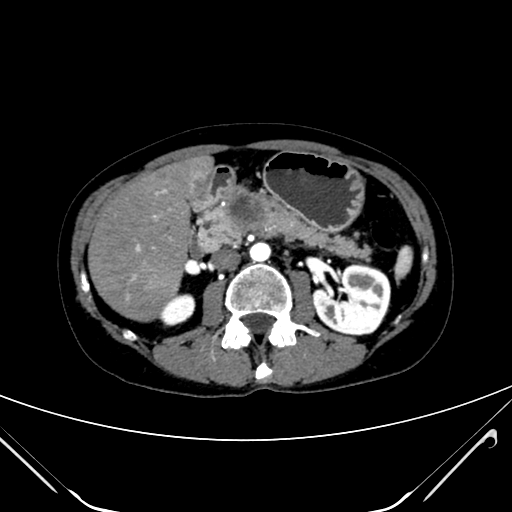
Picture 1: Axial slice of a contrast-enhanced CT, soft-tissue window (W 300, L 70).
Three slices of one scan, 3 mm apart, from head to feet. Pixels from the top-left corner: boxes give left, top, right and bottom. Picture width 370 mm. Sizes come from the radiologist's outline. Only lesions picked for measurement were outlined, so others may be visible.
[{"finding": "pancreatic head mass", "details": "3.3 × 3.1 cm, mean 50 HU", "box": "<box>225 192 268 231</box>"}]
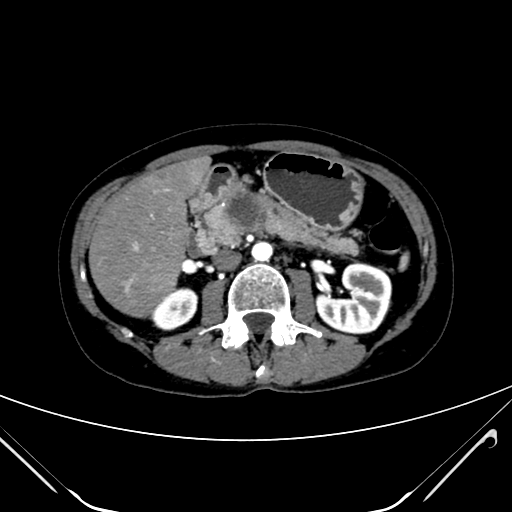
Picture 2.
[{"finding": "pancreatic head mass", "details": "3.5 × 3.1 cm, mean 40 HU", "box": "<box>223 190 270 231</box>"}]
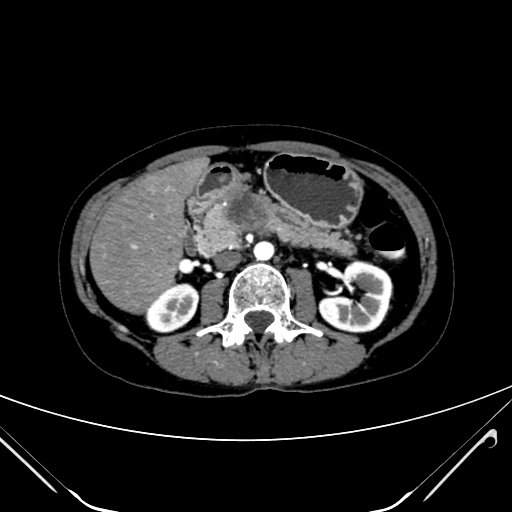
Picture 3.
[{"finding": "pancreatic head mass", "details": "3.6 × 2.9 cm, mean 45 HU", "box": "<box>223 192 271 230</box>"}]
The pancreatic head mass proved to be pancreatic ductal adenocarcinoma.